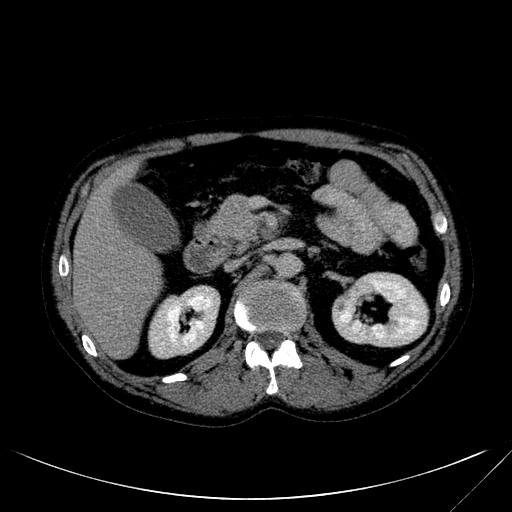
TECHNIQUE: Contrast-enhanced CT, axial slice, soft-tissue window (W 300, L 70).
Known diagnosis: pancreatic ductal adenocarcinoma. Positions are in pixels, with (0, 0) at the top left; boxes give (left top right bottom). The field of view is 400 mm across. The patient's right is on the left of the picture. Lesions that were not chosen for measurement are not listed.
FINDINGS: Mass in the head of the pancreas: 1.5 × 1.2 cm, mean 40 HU; box (257 226 274 240).